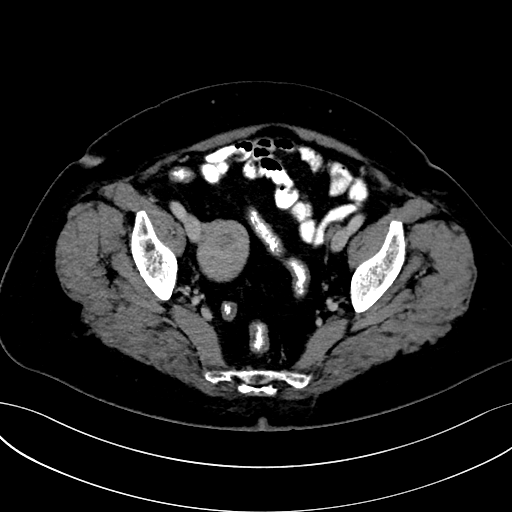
Axial slice of a contrast-enhanced CT (venous phase), soft-tissue window, mean of 3 thin slices.
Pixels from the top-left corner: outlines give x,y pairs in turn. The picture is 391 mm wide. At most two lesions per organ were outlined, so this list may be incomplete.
The tumor-bearing uterus is seen (49 mm in long axis); outline (231,219,241,222,246,229,248,251,238,275,230,280,218,281,205,275,198,263,196,253,200,229,209,221).
Tissue diagnosis of the tumor in the uterus: endometrial carcinoma, endometrioid type.